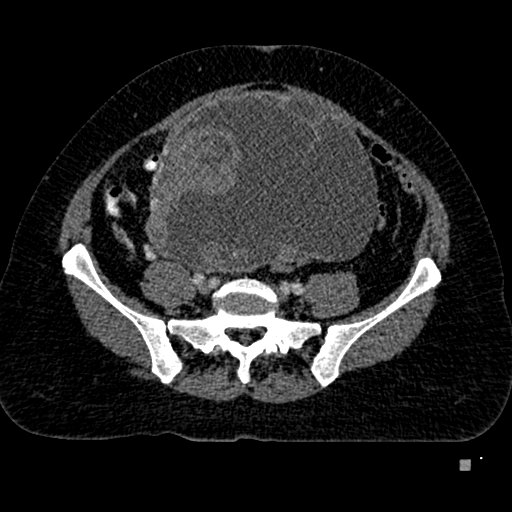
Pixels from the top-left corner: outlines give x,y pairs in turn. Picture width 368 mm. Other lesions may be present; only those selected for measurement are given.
- Tumor-bearing uterus: 169 mm in long axis; outline (241,91,288,93,332,111,349,125,358,138,374,176,376,209,373,226,364,245,354,258,341,262,291,254,232,271,206,270,163,256,150,242,147,218,152,183,168,131,180,117,197,107)
Pathology of the tumor in the uterus: endometrioid adenocarcinoma of the endometrium.
Venous-phase CT, axial slice, soft-tissue window.